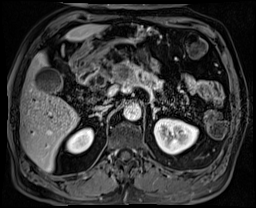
Picture 1: Post-contrast fat-suppressed T1-weighted MRI, axial slice.
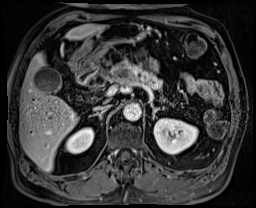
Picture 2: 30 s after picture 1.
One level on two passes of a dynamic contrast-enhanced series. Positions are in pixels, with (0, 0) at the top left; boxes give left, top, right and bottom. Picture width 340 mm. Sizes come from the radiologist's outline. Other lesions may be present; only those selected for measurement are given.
Tumor in the head of the pancreas: 19 mm in long axis; <box>115 66 127 79</box>.
The tumor in the head of the pancreas proved to be ductal adenocarcinoma of the pancreas.